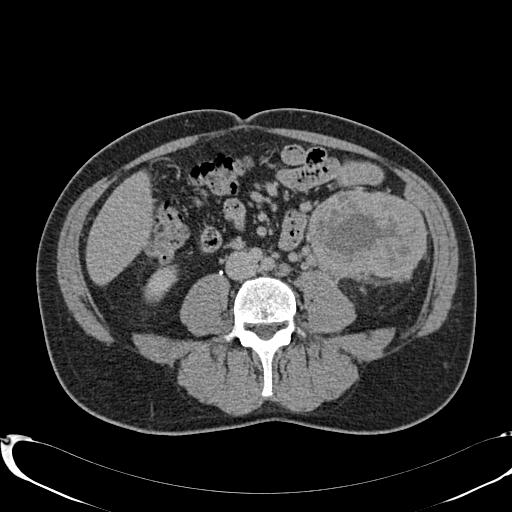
Axial slice of a delayed-phase CT, soft-tissue window (W 400, L 40), mean of 3 thin slices.
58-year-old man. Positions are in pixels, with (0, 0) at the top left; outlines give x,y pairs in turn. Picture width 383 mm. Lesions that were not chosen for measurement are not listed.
[{"finding": "region outlined for the tumor in the left kidney", "details": "88 mm in long axis, averaging 55 HU", "outline": "(344,191,389,194,418,210,424,225,425,246,417,263,396,276,329,270,319,261,310,240,310,223,314,213,327,199)"}]
Tissue diagnosis of the tumor in the left kidney: clear cell renal cell carcinoma.